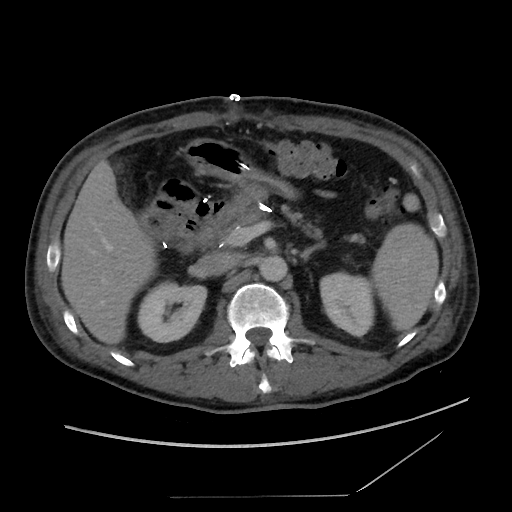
Picture 1: Contrast-enhanced CT, axial slice, soft-tissue window (W 450, L 110).
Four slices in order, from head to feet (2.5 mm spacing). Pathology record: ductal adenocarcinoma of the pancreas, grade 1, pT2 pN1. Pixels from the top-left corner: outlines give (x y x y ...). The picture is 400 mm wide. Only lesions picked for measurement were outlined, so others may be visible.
- Perihepatic lymph node: 1.4 × 1.0 cm, about 50 HU; outline (181 241 187 241 193 244 194 248 188 254 182 253 177 249 177 243)
- Tumor in the pancreas: 3.1 × 2.6 cm, about 90 HU; outline (246 189 258 189 264 190 267 197 267 206 263 216 260 219 252 222 244 222 237 220 232 215 230 210 230 204 234 197)
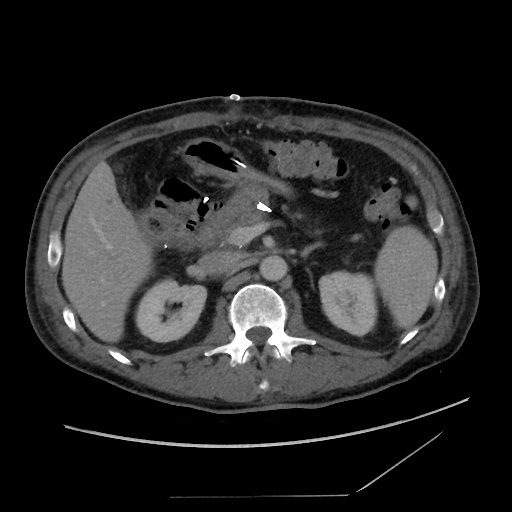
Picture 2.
- Outer part of the perihepatic lymph node: 1.2 × 0.9 cm; outline (183 241 190 242 194 244 194 248 192 251 189 252 182 251 180 249 180 243)
- Tumor in the pancreas: 3.3 × 2.9 cm, averaging 130 HU; outline (246 186 261 187 265 189 267 194 267 210 261 220 255 222 246 222 236 217 227 206 230 197)
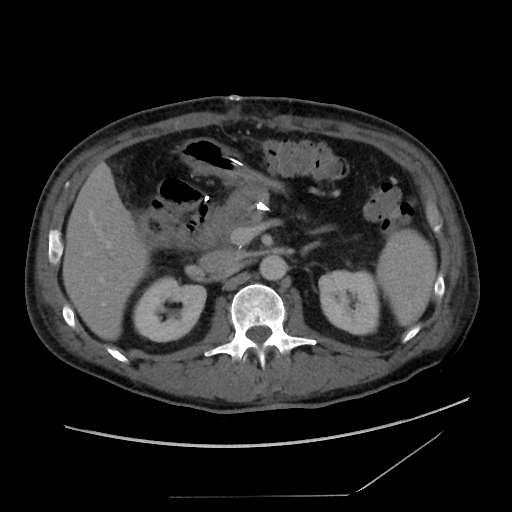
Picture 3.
- Tumor in the pancreas: 3.4 × 3.0 cm, about 115 HU; outline (246 185 257 185 264 187 267 194 265 212 262 218 255 222 242 222 234 218 227 208 226 204 228 197 241 187)
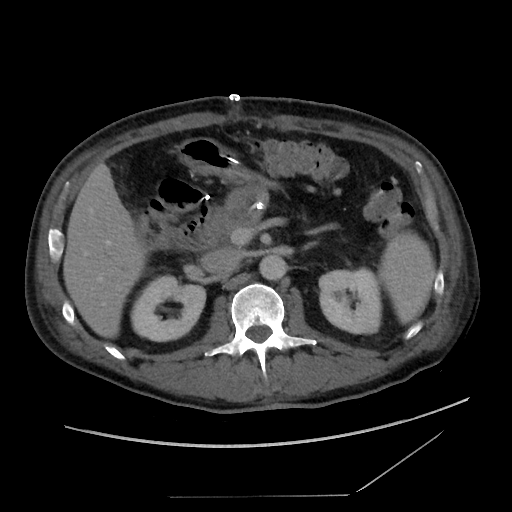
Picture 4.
- Tumor in the pancreas: 3.5 × 3.1 cm, mean 80 HU; outline (247 184 257 184 265 187 267 193 264 211 259 220 253 223 240 223 234 220 226 206 226 197 230 191)